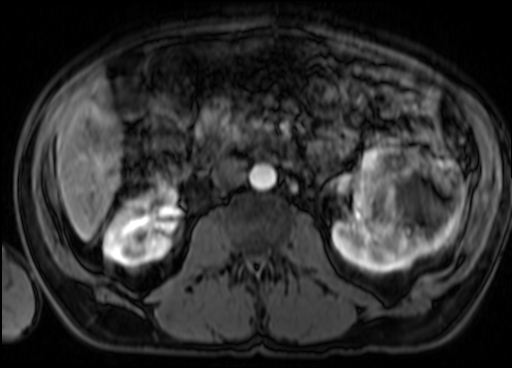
Picture 1: Post-contrast fat-suppressed T1-weighted MRI, axial slice.
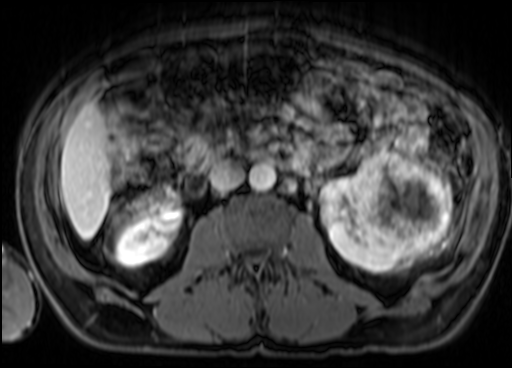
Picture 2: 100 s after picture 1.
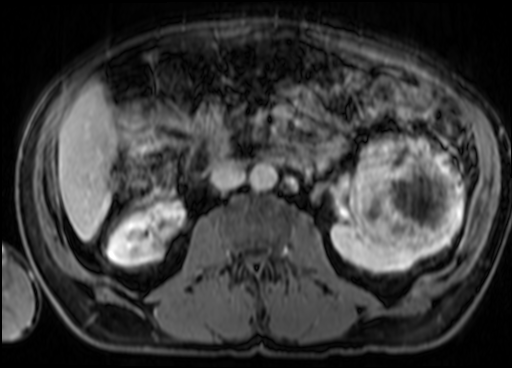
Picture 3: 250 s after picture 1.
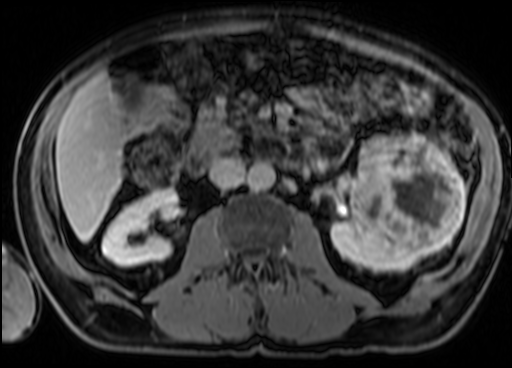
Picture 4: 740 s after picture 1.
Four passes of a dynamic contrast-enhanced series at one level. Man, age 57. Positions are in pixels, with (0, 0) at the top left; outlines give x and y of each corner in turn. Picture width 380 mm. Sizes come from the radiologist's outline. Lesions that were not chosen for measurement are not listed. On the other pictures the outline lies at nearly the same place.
- Tumor in the left kidney: 9.4 cm in long axis; <outline>387 134 413 135 437 142 448 155 460 178 463 210 459 225 445 243 425 249 392 247 378 241 364 227 357 206 358 163 362 151 372 139</outline>
The tumor in the left kidney proved to be renal cell carcinoma of the clear cell type.